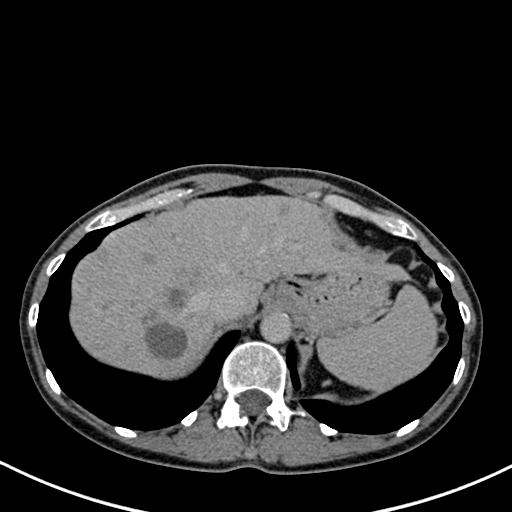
Axial slice of a contrast-enhanced CT, soft-tissue window (W 360, L 60).
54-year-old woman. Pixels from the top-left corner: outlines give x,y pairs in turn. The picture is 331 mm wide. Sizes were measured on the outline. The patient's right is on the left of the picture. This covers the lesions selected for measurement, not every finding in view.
[{"finding": "mass in the liver (no. 1)", "details": "32 × 27 mm", "outline": "(160,317,174,319,188,335,189,348,186,356,172,362,163,362,154,358,143,340,144,329,148,323)"}, {"finding": "mass in the liver (no. 2)", "details": "22 mm in long axis", "outline": "(175,282,183,282,188,284,192,291,192,298,189,305,181,310,171,310,166,308,161,300,161,291,163,285)"}]